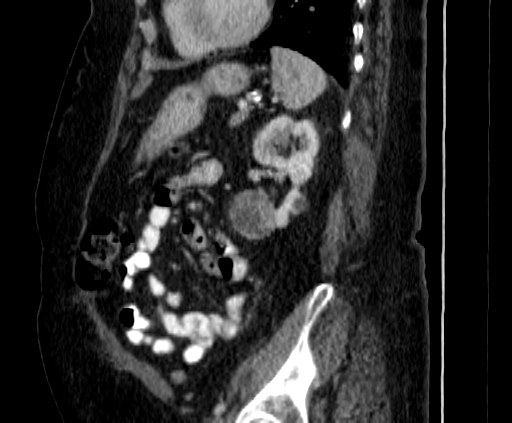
Sagittal reformat of a contrast-enhanced CT, soft-tissue window (W 400, L 90).
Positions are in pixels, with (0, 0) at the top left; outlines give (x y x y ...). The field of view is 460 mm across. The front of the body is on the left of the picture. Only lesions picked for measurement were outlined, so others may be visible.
- Left renal mass: 4.8 × 4.2 cm, about 55 HU; outline (245 189 263 189 273 201 276 218 275 224 269 235 263 238 245 238 233 227 230 218 230 206 234 195)
The left renal mass proved to be renal cell carcinoma of the clear cell type.